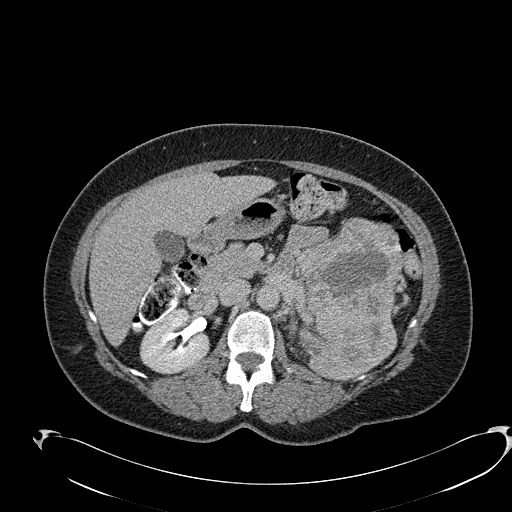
Picture 1: CT, axial slice, soft-tissue window (W 400, L 40).
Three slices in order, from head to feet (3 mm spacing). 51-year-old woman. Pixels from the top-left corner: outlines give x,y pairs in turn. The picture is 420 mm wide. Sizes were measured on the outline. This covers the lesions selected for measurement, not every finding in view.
Measured lesion: The picture shows a left renal mass, 131 mm in long axis, about 70 HU; outline (354,218,362,218,388,225,399,241,401,267,393,289,390,316,395,334,395,344,390,354,376,365,358,373,336,375,327,365,326,355,329,341,317,328,306,283,299,268,299,259,304,250,335,236,346,221).
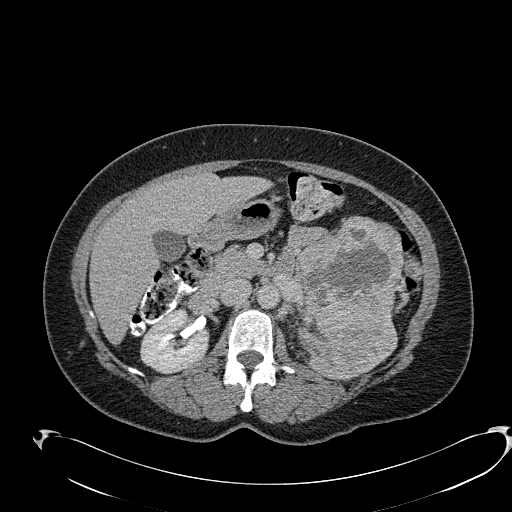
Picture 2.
A left renal mass is seen (134 mm in long axis, about 70 HU); outline (359,216,391,225,401,240,402,264,393,289,390,314,396,342,392,352,375,366,355,375,340,377,330,367,329,342,318,329,310,312,298,259,305,248,337,228,342,219).
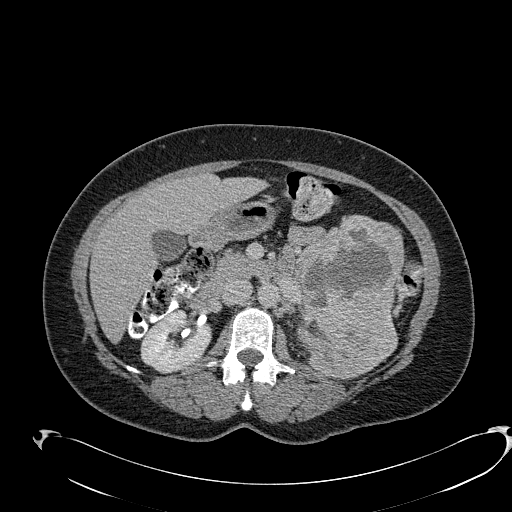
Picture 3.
The picture shows a left renal mass, 136 × 85 mm, about 70 HU; outline (363,215,392,224,403,238,403,262,395,280,390,311,397,343,393,352,379,364,344,379,337,375,332,365,326,337,306,310,297,261,302,249,337,225,342,217).
Tissue diagnosis of the left renal mass: renal cell carcinoma of the clear cell type.